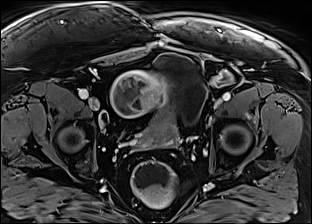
Picture 1: Axial slice of a post-contrast fat-suppressed T1-weighted MRI.
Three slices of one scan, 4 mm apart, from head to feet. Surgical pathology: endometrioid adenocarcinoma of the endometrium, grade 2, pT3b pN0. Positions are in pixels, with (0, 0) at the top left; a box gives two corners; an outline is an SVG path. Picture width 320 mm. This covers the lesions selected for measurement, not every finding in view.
FINDINGS:
1. The picture shows a pelvic lymph node, 12 mm in short axis; outline M105 110L108 115L109 122L107 127L101 130L99 126L98 115L100 111Z.
2. The picture shows the tumor-bearing uterus, 95 × 65 mm; outline M130 70L159 72L173 78L175 84L174 113L179 136L177 147L131 152L137 135L156 110L136 117L119 116L109 99L116 77Z.
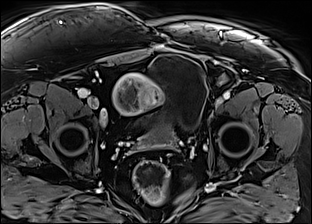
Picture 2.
FINDINGS:
1. The picture shows a pelvic lymph node, 20 × 9 mm; outline M102 108L106 110L107 122L104 127H101L99 121V113Z.
2. The picture shows the uterus (part 1 of 2), 56 × 45 mm; outline M135 72L147 76L157 84L165 97L162 105L134 115H124L114 106L111 94L119 77L126 73Z.
3. Uterus (part 2 of 2): 62 × 38 mm; outline M165 108L167 118L178 138V149L155 148L127 154L137 137L149 131L151 119Z.
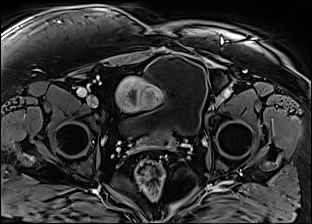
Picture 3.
FINDINGS:
1. The picture shows the outer part of the pelvic lymph node, 4 mm in short axis; box x1=101 y1=110 x2=105 y2=122.
2. Edge of the uterus (part 1 of 2): 52 mm in long axis; outline M138 76L162 90L164 99L152 109L125 113L116 104L115 92L123 77Z.
3. The edge of the uterus (part 2 of 2) is seen (54 mm in long axis); outline M156 127H167L178 143L173 150L147 149L129 155L127 152L134 147L138 139L148 135Z.